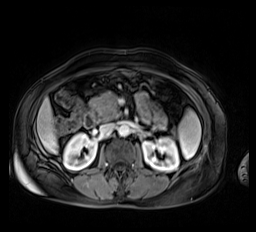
Picture 1: Axial slice of a post-contrast fat-suppressed T1-weighted MRI.
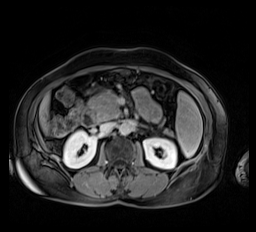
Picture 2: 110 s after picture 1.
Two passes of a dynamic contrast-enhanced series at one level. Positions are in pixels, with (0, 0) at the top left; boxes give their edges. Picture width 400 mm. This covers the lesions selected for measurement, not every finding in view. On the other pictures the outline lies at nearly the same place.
- Mass in the pancreas: 52 mm in long axis; box (left=90, top=91, right=120, bottom=121)